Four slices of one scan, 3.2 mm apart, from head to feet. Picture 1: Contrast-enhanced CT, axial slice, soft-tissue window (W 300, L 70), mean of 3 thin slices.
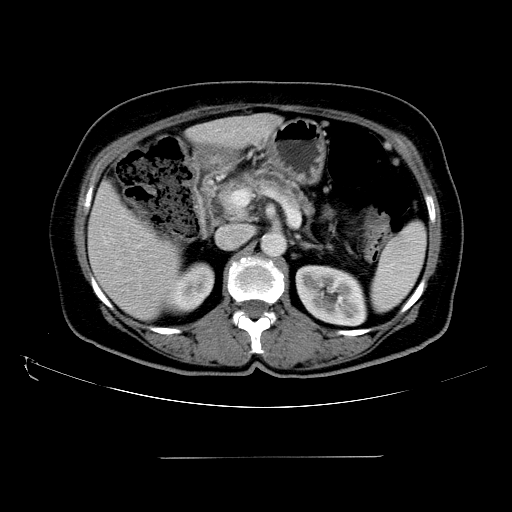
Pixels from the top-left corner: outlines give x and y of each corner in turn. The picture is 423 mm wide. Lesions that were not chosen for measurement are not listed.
Selected for measurement: Outer part of the mass in the head of the pancreas: 4.3 cm in long axis; <outline>248 173 251 176 250 183 234 191 229 199 232 204 246 209 247 217 241 221 231 221 223 215 218 198 220 189 228 180</outline>.
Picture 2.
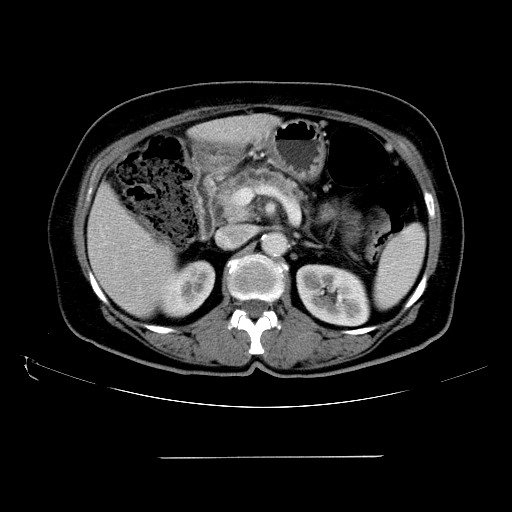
The picture shows the outer part of the mass in the head of the pancreas, 4.9 cm in long axis; <outline>246 168 252 168 255 172 253 181 237 189 232 200 236 204 250 207 252 214 244 220 228 221 224 217 216 193 223 181</outline>.
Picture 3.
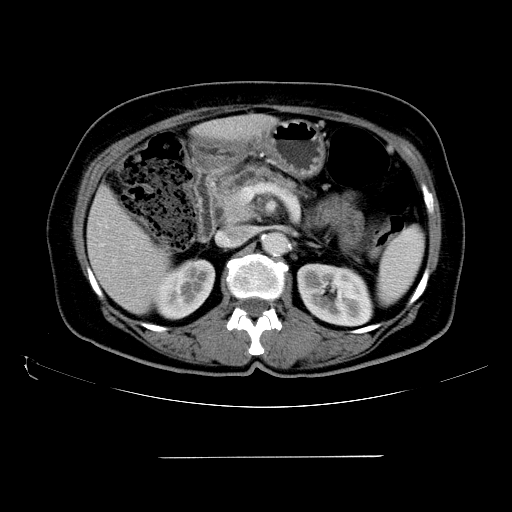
The picture shows the outer part of the mass in the head of the pancreas, 5.2 cm in long axis; <outline>255 167 258 172 257 178 241 192 244 199 259 206 258 214 244 221 225 222 222 210 216 201 217 187 226 177 244 168</outline>.
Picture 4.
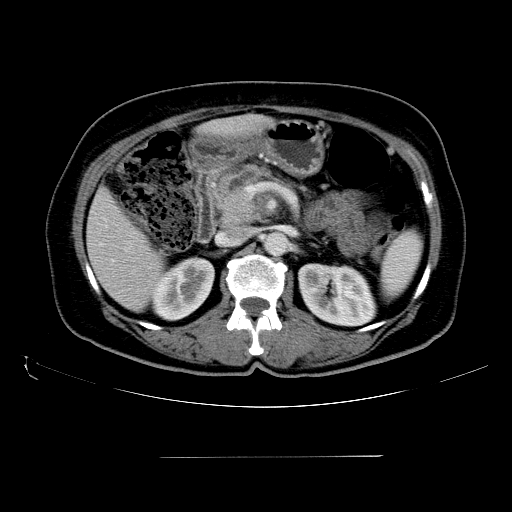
The picture shows a mass in the head of the pancreas, 5.9 × 5.3 cm, averaging 90 HU; <outline>244 165 257 165 261 171 260 177 244 187 243 190 251 194 272 196 277 203 276 209 267 216 248 223 225 227 219 226 221 214 214 200 214 190 217 183 226 174 237 171</outline>.
Tissue diagnosis of the mass in the head of the pancreas: ductal adenocarcinoma of the pancreas.